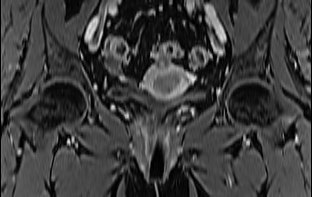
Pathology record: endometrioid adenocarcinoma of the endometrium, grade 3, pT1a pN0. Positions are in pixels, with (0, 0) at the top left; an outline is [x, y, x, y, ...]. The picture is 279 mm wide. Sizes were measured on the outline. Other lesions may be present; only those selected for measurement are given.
[{"finding": "endometrial mass", "details": "3.5 cm in long axis", "outline": "[159, 60, 170, 61, 175, 65, 173, 68, 181, 74, 179, 76, 179, 86, 172, 93, 169, 94, 168, 97, 157, 97, 153, 89, 154, 74, 157, 72, 151, 65]"}]
Post-contrast fat-suppressed T1-weighted MRI, coronal reformat.